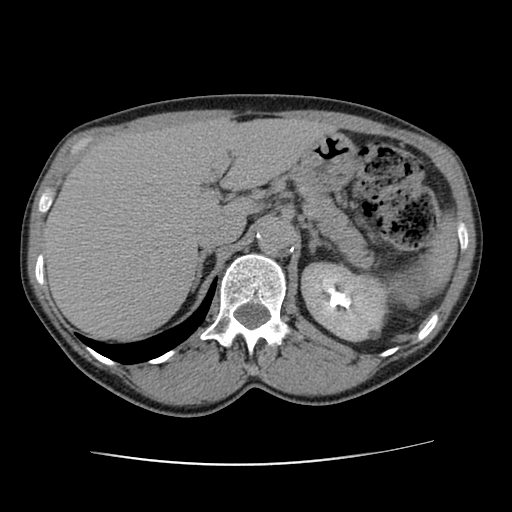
Picture 1: Axial slice of a delayed-phase CT, soft-tissue window (W 400, L 50).
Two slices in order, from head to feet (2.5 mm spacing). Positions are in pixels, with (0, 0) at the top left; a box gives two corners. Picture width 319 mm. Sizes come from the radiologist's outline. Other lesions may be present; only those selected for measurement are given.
FINDINGS: Edge of the left renal mass: 11 × 10 mm; box x1=405 y1=293 x2=420 y2=309.
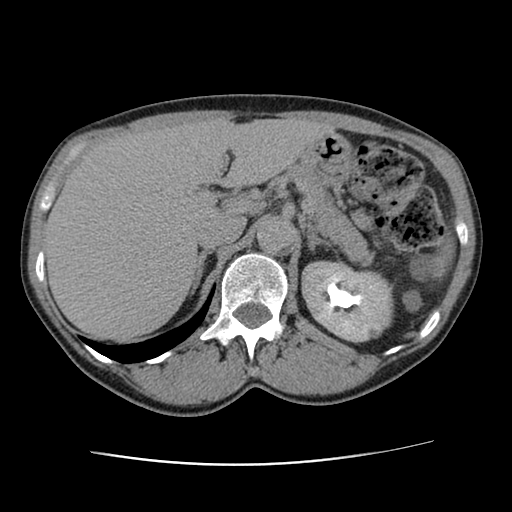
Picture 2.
FINDINGS:
1. Left renal mass (part 1 of 2): 15 mm in long axis; box x1=401 y1=289 x2=421 y2=312.
2. The picture shows a left renal mass (part 2 of 2), 23 × 17 mm, averaging 30 HU; box x1=409 y1=254 x2=445 y2=281.
IMPRESSION: The left renal mass proved to be clear cell RCC.